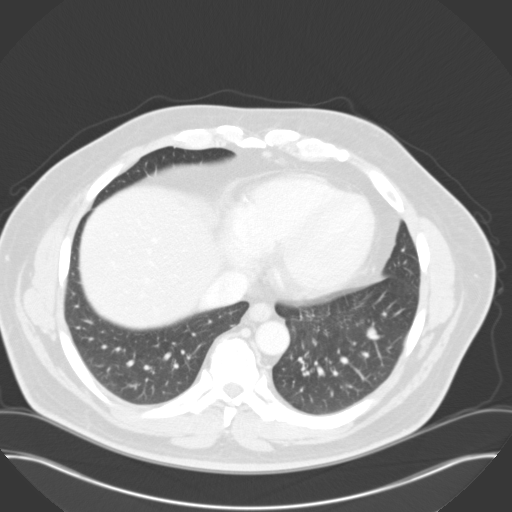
CT, axial slice through the chest, lung window (W 1500, L −600).
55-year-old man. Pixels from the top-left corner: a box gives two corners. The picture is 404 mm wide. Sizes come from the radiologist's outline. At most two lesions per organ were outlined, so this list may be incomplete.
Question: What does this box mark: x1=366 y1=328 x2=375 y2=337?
Answer: Left pulmonary lesion, 0.8 × 0.7 cm.